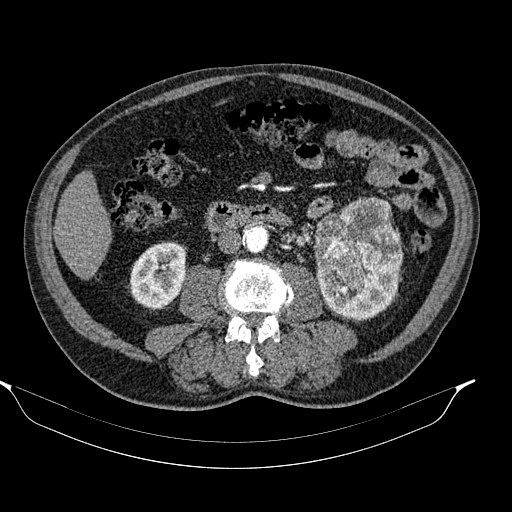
Picture 1: Contrast-enhanced CT (arterial phase), axial slice, soft-tissue window (W 400, L 40).
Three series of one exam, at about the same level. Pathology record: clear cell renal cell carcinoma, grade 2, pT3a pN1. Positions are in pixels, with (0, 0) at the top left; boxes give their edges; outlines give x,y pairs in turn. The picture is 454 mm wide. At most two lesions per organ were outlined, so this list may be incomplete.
FINDINGS: A tumor in the left kidney is seen (86 mm in long axis, about 70 HU); outline (364,196,377,196,390,207,390,224,401,238,402,254,398,260,370,270,361,289,336,283,324,276,317,265,316,226,322,218).
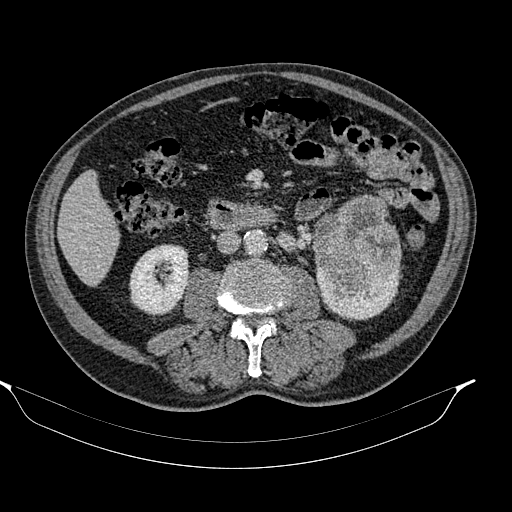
Picture 2: Contrast-enhanced CT (venous phase), axial slice, soft-tissue window (W 400, L 40).
FINDINGS:
1. A retroperitoneal lymph node is seen (14 mm in short axis, mean 90 HU); outline (286,233,291,235,296,243,295,249,290,251,283,249,276,238,277,234).
2. Tumor in the left kidney: 85 × 82 mm, mean 60 HU; outline (364,195,374,196,385,203,389,223,397,232,400,260,396,271,366,286,345,286,325,277,317,265,313,245,316,224,320,218,352,199).
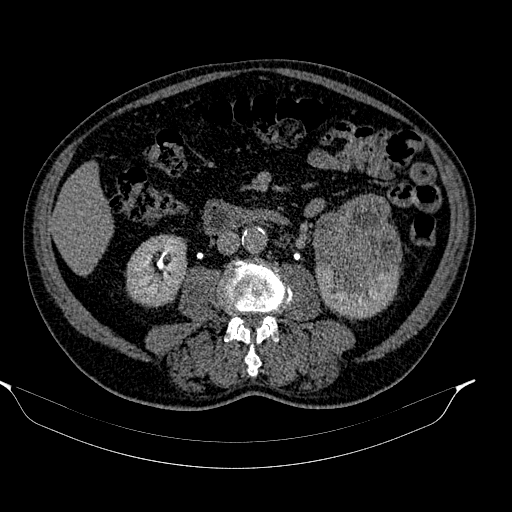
Picture 3: Contrast-enhanced CT, axial slice, soft-tissue window (W 400, L 90).
FINDINGS:
1. Edge of the retroperitoneal lymph node: 13 × 12 mm; box (left=278, top=234, right=290, bottom=246).
2. The picture shows a tumor in the left kidney, 84 × 81 mm, averaging 50 HU; outline (374,194,387,203,390,224,400,245,400,261,391,270,360,285,348,285,340,281,335,270,318,262,314,251,314,228,322,215,359,195).
The tumor in the left kidney measures 70 HU on picture 1 (arterial phase), 60 HU on picture 2 (venous phase) and 50 HU on picture 3.